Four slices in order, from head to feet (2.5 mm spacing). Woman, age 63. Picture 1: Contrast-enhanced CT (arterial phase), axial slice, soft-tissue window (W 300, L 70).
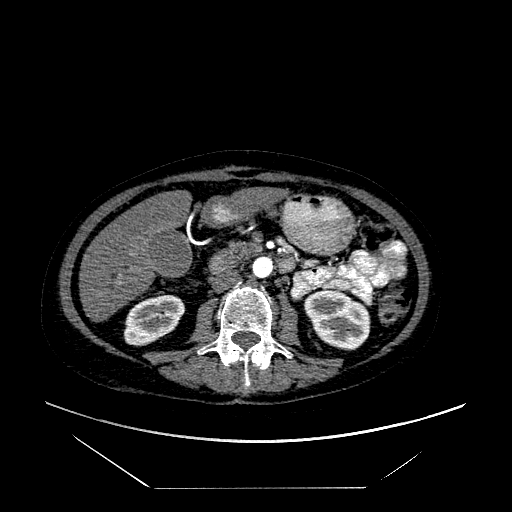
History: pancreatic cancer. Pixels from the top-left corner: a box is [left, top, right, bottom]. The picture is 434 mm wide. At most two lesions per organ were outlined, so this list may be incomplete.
[{"finding": "mass in the pancreas", "details": "30 × 15 mm, mean 50 HU", "box": "[229, 241, 263, 259]"}]
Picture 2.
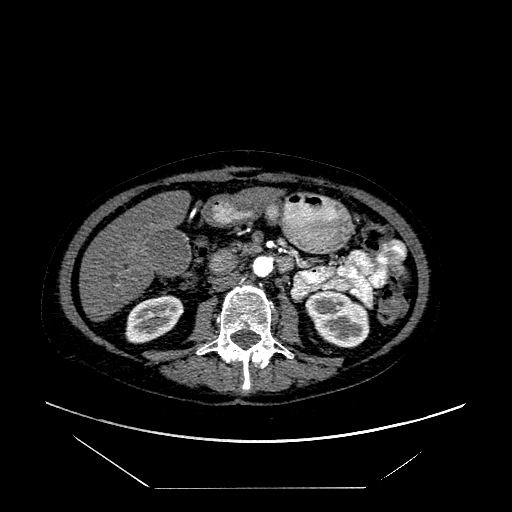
[{"finding": "outer part of the mass in the pancreas", "details": "28 × 10 mm", "box": "[230, 242, 262, 255]"}]
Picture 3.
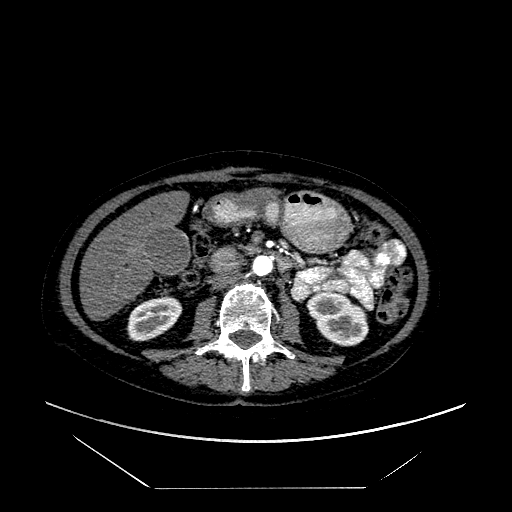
[{"finding": "outer part of the mass in the pancreas", "details": "20 mm in long axis", "box": "[238, 244, 260, 254]"}]
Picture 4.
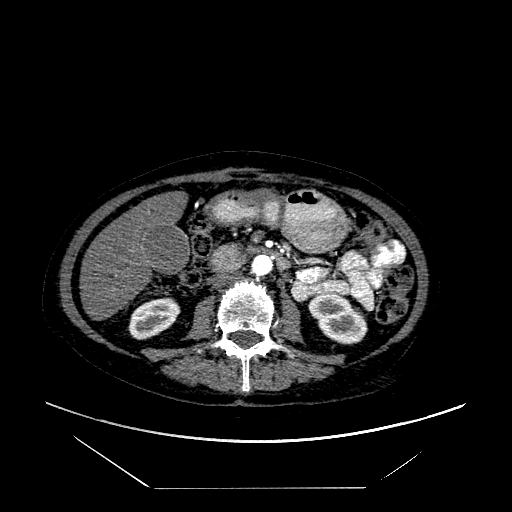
[{"finding": "edge of the mass in the pancreas", "details": "13 mm in long axis", "box": "[246, 245, 260, 254]"}]